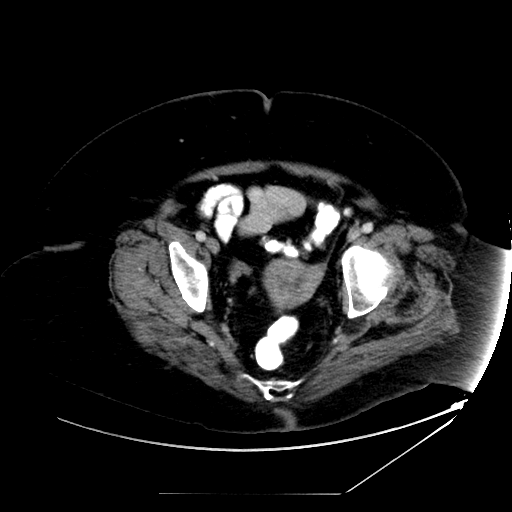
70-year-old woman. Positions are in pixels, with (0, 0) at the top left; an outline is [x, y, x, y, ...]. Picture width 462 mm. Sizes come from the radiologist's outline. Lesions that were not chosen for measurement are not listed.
Measured lesion: The picture shows an endometrial mass, 29 mm in long axis, averaging 55 HU; outline [279, 273, 283, 273, 289, 276, 294, 276, 300, 274, 304, 276, 305, 280, 302, 288, 296, 294, 289, 298, 281, 297, 279, 295, 275, 276].
Contrast-enhanced CT, axial slice, soft-tissue window (W 300, L 70).